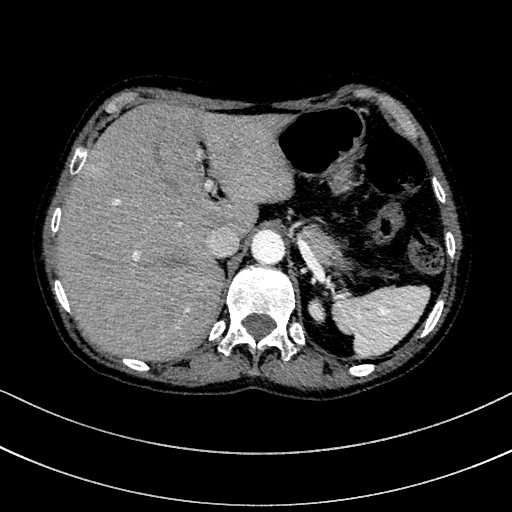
Contrast-enhanced CT, axial slice, soft-tissue window (W 300, L 70).
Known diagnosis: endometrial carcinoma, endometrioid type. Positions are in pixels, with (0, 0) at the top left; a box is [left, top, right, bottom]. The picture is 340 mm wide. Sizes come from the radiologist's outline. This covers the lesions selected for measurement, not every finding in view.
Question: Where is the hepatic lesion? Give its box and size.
Answer: Box [83, 163, 101, 178], 14 × 10 mm, about 115 HU.